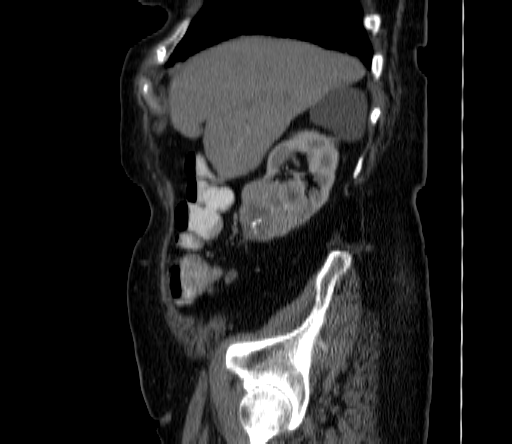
Contrast-enhanced CT, sagittal reformat, soft-tissue window (W 450, L 110).
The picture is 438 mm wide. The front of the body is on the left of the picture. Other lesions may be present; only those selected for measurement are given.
- Right renal mass: 68 × 54 mm, mean 80 HU
Tissue diagnosis of the right renal mass: clear cell RCC.